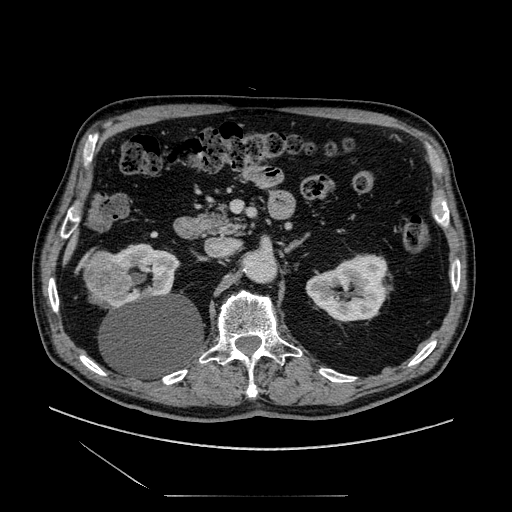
Picture 1: Contrast-enhanced CT (venous phase), axial slice, soft-tissue window (W 350, L 50).
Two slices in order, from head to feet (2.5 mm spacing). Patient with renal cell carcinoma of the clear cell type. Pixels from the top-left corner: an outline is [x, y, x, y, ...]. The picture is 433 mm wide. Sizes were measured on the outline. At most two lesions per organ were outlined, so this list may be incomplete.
- Mass in the right kidney: 47 × 42 mm, averaging 70 HU; outline [109, 251, 130, 276, 131, 283, 120, 295, 104, 303, 91, 303, 87, 298, 88, 291, 83, 270, 86, 262, 95, 252]
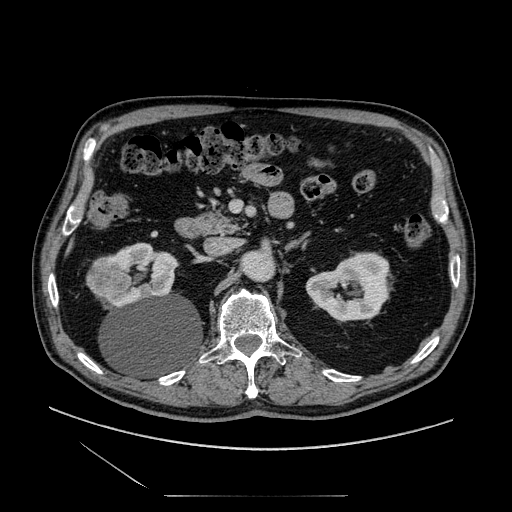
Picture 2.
- Mass in the right kidney: 39 × 35 mm, about 70 HU; outline [106, 256, 116, 260, 122, 271, 130, 276, 131, 280, 129, 286, 122, 292, 103, 297, 94, 294, 89, 289, 86, 277, 93, 261]